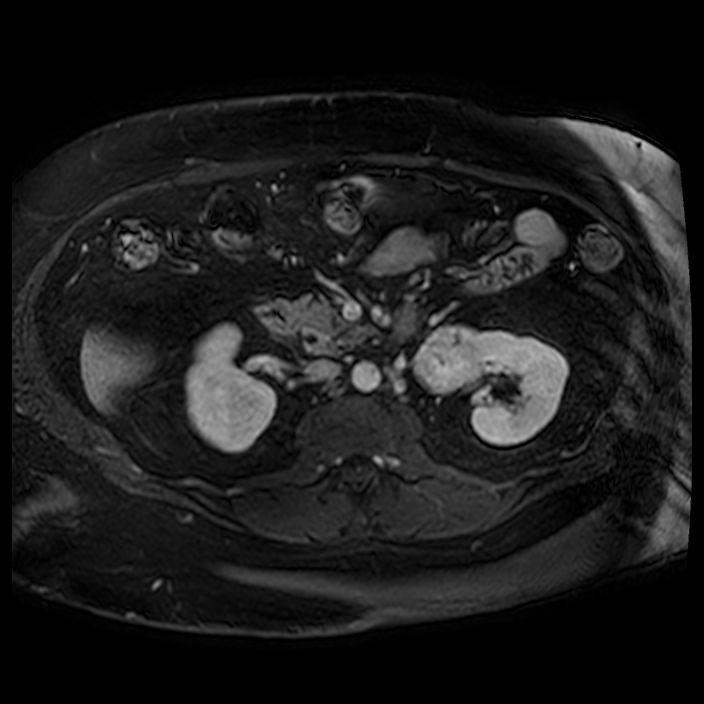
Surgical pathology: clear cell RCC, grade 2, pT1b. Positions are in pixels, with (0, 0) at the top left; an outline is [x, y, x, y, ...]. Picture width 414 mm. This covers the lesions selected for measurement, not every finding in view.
Selected for measurement:
- Mass in the left kidney: 43 × 39 mm; outline [445, 324, 458, 324, 470, 330, 479, 341, 480, 372, 476, 380, 464, 388, 438, 392, 428, 388, 416, 376, 413, 357, 430, 332]
Post-contrast fat-suppressed T1-weighted MRI, axial slice.